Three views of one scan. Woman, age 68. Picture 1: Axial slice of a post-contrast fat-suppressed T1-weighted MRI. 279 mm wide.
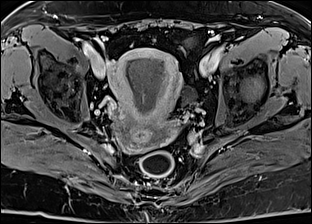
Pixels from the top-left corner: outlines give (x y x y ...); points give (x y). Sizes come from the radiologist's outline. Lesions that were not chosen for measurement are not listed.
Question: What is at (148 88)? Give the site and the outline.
Answer: Uterus with the tumor inside it, 87 × 57 mm; outline (151 48 166 52 177 59 179 80 168 106 149 126 149 141 139 144 131 137 135 120 117 91 116 70 121 56 127 52).
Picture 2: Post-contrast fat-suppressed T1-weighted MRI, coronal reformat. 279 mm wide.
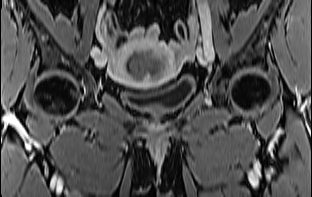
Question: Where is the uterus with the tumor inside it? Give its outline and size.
Answer: Outline (132 40 164 40 174 52 179 65 177 68 179 73 151 89 134 89 120 84 110 77 107 71 115 66 121 47 126 46), 65 × 44 mm.
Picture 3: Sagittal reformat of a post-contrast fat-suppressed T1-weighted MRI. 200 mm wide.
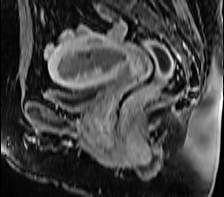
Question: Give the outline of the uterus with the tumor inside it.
Answer: Outline (93 34 103 34 108 39 115 40 127 47 130 53 139 56 143 65 126 67 119 72 117 77 89 89 70 89 52 81 49 74 48 59 62 43 72 43), 86 mm in long axis.
Whole uterus with the tumor inside it: 87 × 57 mm across and 50 mm from top to bottom; volume about 100 mL.
Pathology of the tumor in the uterus: endometrial carcinoma, endometrioid type.